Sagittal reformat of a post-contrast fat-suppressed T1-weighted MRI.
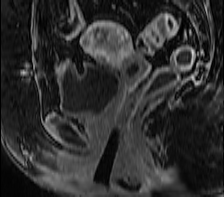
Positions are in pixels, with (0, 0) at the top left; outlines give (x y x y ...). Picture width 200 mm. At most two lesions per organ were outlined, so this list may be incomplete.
The tumor-bearing uterus is seen (6.8 cm in long axis); outline (96 20 111 20 128 30 131 36 133 52 141 56 147 67 142 77 137 80 121 80 119 72 99 66 91 56 85 53 80 44 80 37 90 22).
Tissue diagnosis of the tumor in the uterus: endometrioid adenocarcinoma of the endometrium.